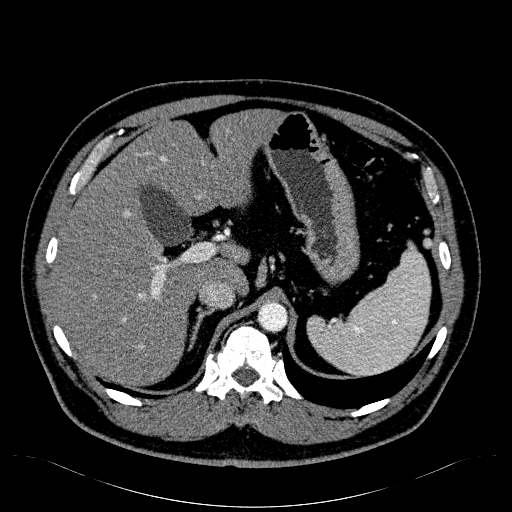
Picture 1: Axial slice of a contrast-enhanced CT, soft-tissue window (W 300, L 70).
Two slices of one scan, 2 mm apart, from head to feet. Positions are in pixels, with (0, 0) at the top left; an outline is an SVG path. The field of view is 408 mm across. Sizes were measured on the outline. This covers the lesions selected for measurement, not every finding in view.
The picture shows a lymph node, 27 × 16 mm, about 75 HU; outline M232 242L237 243L250 253L249 260L245 265H238L229 259L218 256L217 251L219 246Z.
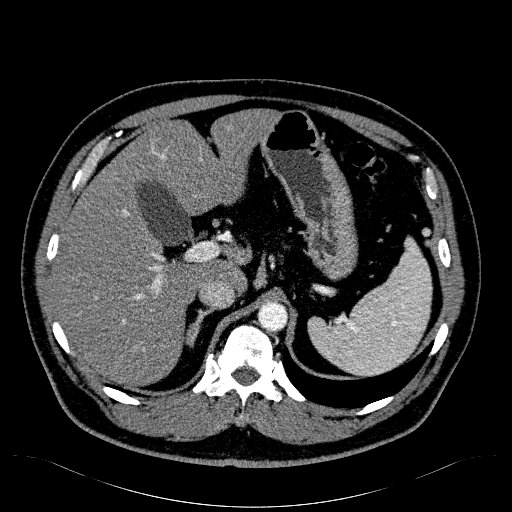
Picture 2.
Lymph node: 24 × 22 mm, averaging 50 HU; outline M239 238L244 239L252 249V254L250 261L247 263L241 265H238L225 258L223 253V251L234 246L236 240Z.